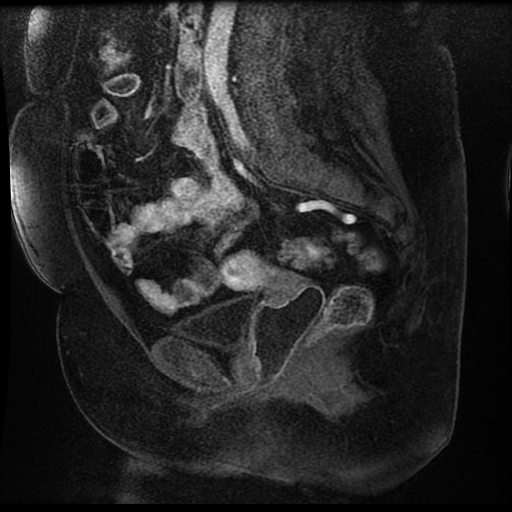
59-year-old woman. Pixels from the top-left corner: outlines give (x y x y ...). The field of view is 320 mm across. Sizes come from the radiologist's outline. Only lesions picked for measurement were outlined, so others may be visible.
FINDINGS: The picture shows the uterus with the tumor inside it, 36 mm in long axis; outline (250 250 271 265 274 275 270 283 262 288 237 291 223 282 218 273 218 266 231 254).
IMPRESSION: Pathology of the tumor in the uterus: endometrioid endometrial carcinoma.
Sagittal slice of a post-contrast fat-suppressed T1-weighted MRI.